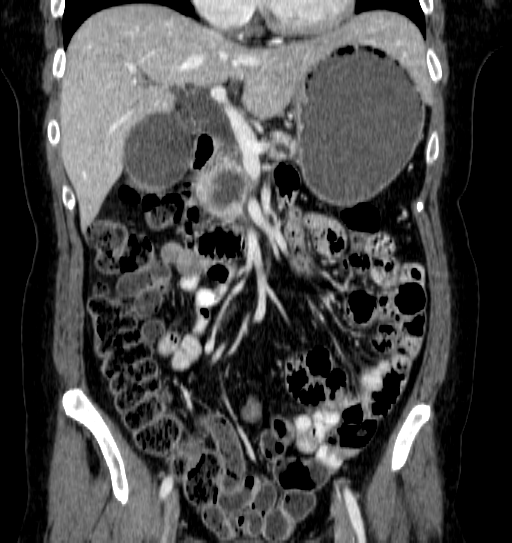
Coronal reformat of a contrast-enhanced CT (venous phase), soft-tissue window.
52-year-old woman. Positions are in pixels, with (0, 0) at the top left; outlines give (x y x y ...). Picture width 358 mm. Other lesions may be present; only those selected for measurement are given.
A tumor in the head of the pancreas is seen (3.4 × 2.4 cm); outline (222 169 238 169 245 172 245 187 238 200 232 205 225 208 213 207 210 201 210 195 214 188 211 182 215 172).
Pathology of the tumor in the head of the pancreas: pancreatic ductal adenocarcinoma.